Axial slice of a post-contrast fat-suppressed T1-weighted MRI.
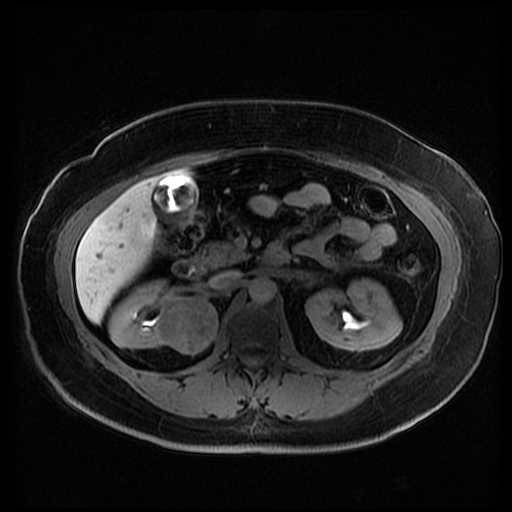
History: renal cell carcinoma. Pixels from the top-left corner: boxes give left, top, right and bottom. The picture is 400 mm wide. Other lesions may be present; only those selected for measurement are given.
- Outer part of the hepatic lesion: 14 × 12 mm; <box>140 222 154 239</box>
- Mass in the right kidney: 49 × 46 mm; <box>159 296 219 354</box>